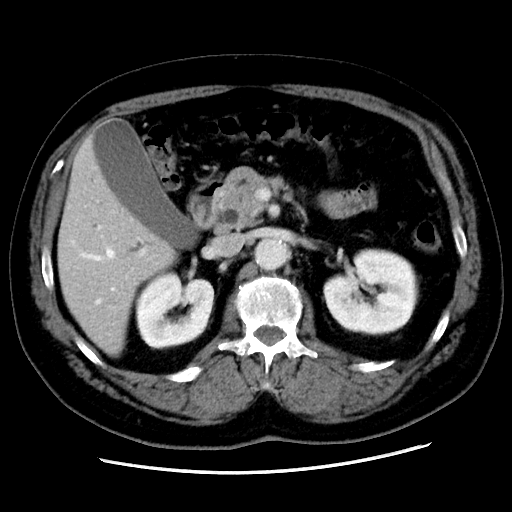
Axial slice of a contrast-enhanced CT, soft-tissue window (W 300, L 70).
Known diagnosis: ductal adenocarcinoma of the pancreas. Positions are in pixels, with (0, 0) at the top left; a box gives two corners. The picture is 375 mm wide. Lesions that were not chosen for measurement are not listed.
Edge of the perihepatic lymph node: 10 × 3 mm; box x1=250 y1=219 x2=262 y2=226.